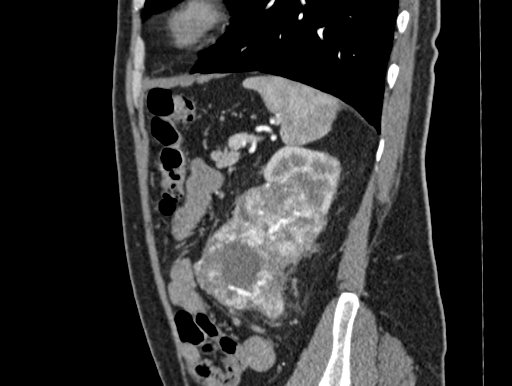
TECHNIQUE: Arterial-phase CT, sagittal reformat, soft-tissue window (W 400, L 40).
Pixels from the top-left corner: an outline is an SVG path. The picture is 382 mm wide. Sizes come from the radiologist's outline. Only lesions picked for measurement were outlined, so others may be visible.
FINDINGS: Region outlined for the tumor in the left kidney: 12.1 cm in long axis; outline M296 173L311 174V179L316 181L315 183L323 187L320 190L321 192L309 196L307 201L325 212V225L315 239L317 243L308 255L298 257L296 262L283 268L282 275L288 283L286 287L288 291L283 295L286 298L292 299L290 304L292 307L288 311V317L264 319L260 318L257 310L229 313L225 306L211 300L196 279V273L201 266L198 261L205 254L206 239L232 218V210L236 198L248 190L270 183L269 180L275 178H285Z.
IMPRESSION: The tumor in the left kidney proved to be clear cell RCC.